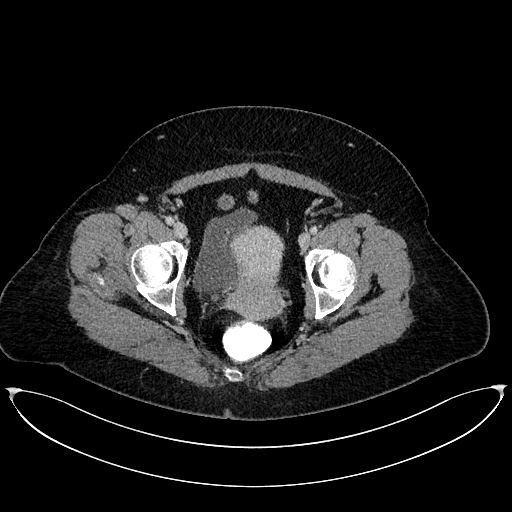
Picture 1: Axial slice of a contrast-enhanced CT (venous phase), soft-tissue window (W 350, L 50).
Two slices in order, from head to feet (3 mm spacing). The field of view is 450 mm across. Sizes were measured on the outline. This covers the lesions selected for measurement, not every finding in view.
FINDINGS: Tumor-bearing uterus: 8.3 × 5.1 cm, averaging 90 HU.
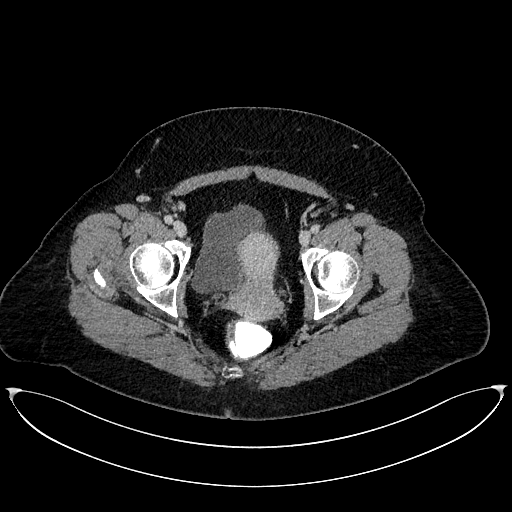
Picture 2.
FINDINGS: The tumor-bearing uterus is seen (7.9 × 4.9 cm, mean 90 HU).
IMPRESSION: Pathology of the tumor in the uterus: endometrioid endometrial carcinoma.